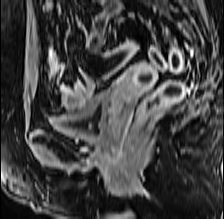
Post-contrast fat-suppressed T1-weighted MRI, sagittal reformat.
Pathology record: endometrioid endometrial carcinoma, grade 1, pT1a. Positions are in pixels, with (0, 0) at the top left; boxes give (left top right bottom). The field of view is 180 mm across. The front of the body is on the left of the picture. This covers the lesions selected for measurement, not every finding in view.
The tumor-bearing uterus (part 1 of 2) is seen (14 × 8 mm); box (106 105 122 116). The tumor-bearing uterus (part 2 of 2) is seen (43 mm in long axis); box (111 60 158 101).